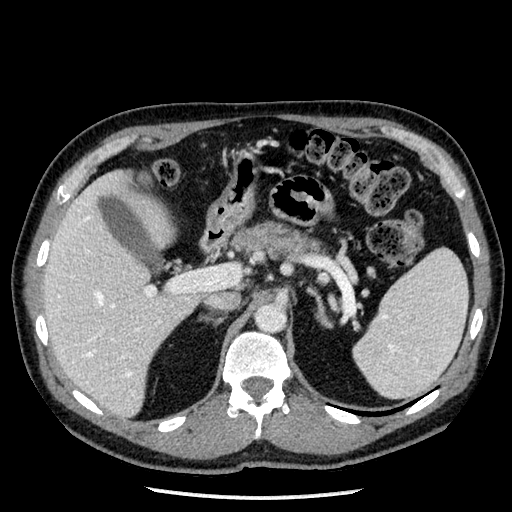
Picture 1: Contrast-enhanced CT (venous phase), axial slice, soft-tissue window (W 350, L 50).
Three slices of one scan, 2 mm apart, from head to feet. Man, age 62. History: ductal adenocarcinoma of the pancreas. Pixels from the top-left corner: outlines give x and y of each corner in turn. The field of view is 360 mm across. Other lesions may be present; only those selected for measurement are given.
The region outlined as the pancreatic duct is seen; <outline>268 222 278 222 319 243 319 248 313 252 289 252 275 248 247 249 238 246 234 237 241 230</outline>.
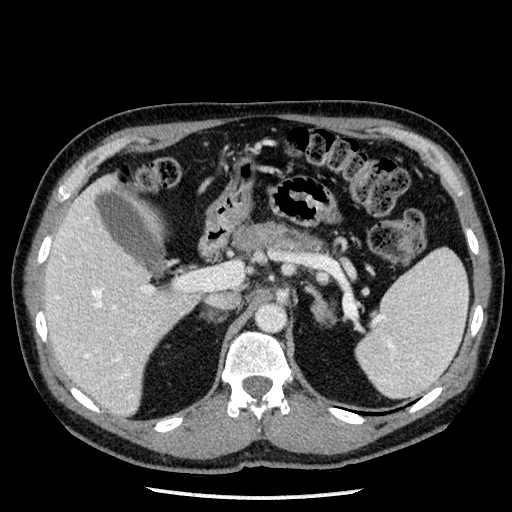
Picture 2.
The picture shows the region outlined as the pancreatic duct, <outline>258 223 273 223 313 235 323 244 316 253 286 249 242 250 235 248 232 241 233 232 239 228</outline>.
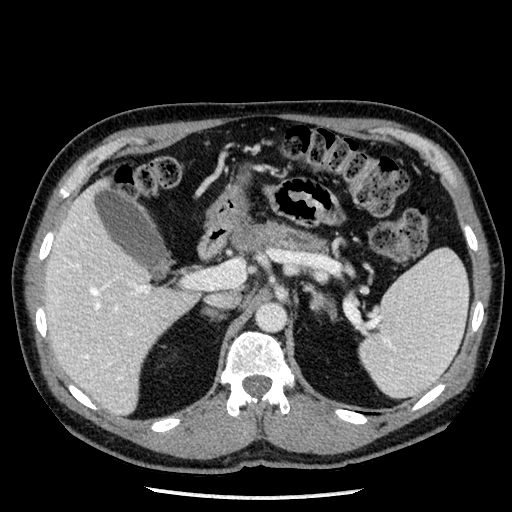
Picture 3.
Region outlined as the pancreatic duct: <outline>241 223 256 226 267 224 297 229 317 236 322 240 323 246 316 252 276 247 247 252 241 251 231 244 229 235 232 227</outline>.